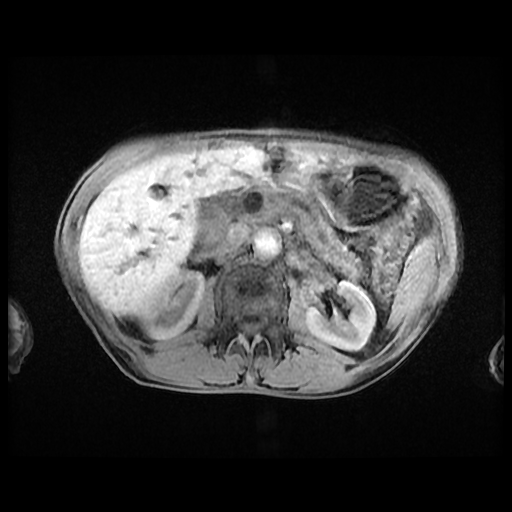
TECHNIQUE: Axial slice of a fat-suppressed T1-weighted MRI.
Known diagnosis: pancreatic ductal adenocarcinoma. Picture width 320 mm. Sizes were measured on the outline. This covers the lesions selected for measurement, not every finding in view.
FINDINGS: The region outlined as the pancreatic duct is seen (66 mm in long axis).